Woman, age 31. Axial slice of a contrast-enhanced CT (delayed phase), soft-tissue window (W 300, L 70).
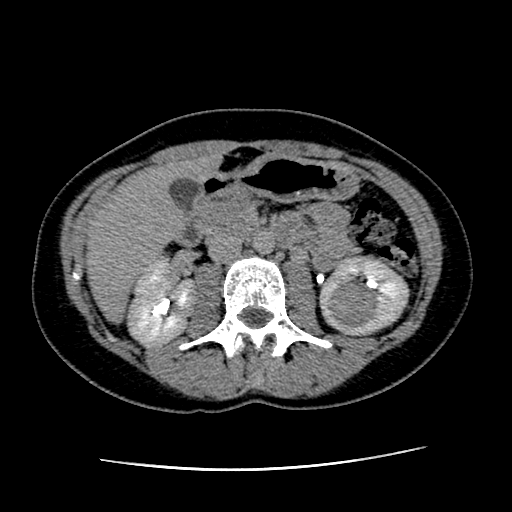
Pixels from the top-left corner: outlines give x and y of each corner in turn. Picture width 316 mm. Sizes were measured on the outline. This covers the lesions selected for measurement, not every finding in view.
[{"finding": "left renal mass", "details": "33 mm in long axis", "outline": "<outline>342 281 357 281 366 285 375 293 378 305 376 315 369 324 352 328 342 326 331 318 327 306 328 294 334 285</outline>"}]
Pathology of the left renal mass: renal cell carcinoma of the clear cell type.